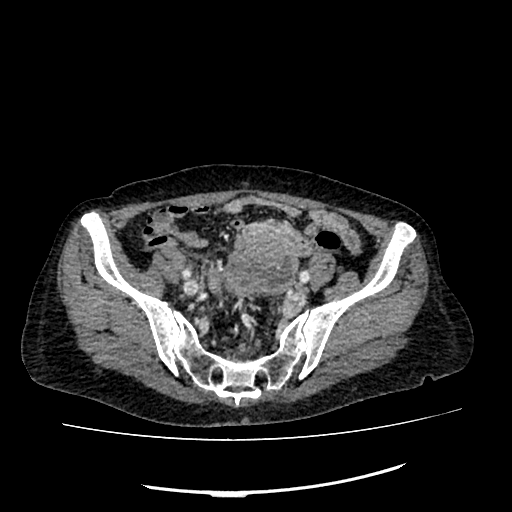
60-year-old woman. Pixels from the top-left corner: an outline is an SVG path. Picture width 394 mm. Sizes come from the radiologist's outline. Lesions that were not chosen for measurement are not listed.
The picture shows a pelvic mass, 6.2 cm in long axis, mean 65 HU; outline M268 230L285 234L292 239L298 253V265L291 286L280 293L250 296L236 295L227 288L223 277L224 266L242 232Z.
Axial slice of a contrast-enhanced CT, soft-tissue window (W 360, L 60).